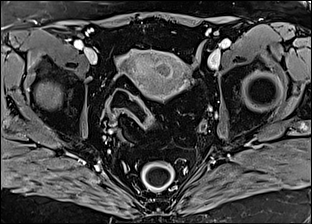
Picture 1: Axial slice of a post-contrast fat-suppressed T1-weighted MRI.
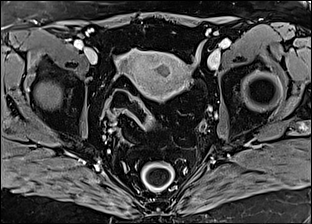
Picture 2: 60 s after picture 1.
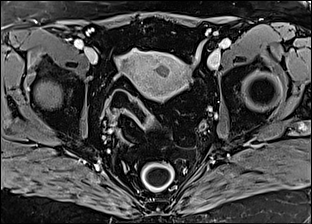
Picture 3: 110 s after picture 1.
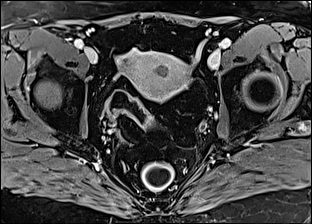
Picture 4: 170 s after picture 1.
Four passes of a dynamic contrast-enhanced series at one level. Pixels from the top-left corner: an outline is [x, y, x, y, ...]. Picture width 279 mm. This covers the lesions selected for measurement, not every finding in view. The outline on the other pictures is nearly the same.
FINDINGS: Uterus with the tumor inside it: 73 × 44 mm; outline [134, 47, 141, 52, 156, 51, 169, 54, 189, 66, 191, 70, 191, 82, 186, 89, 163, 102, 148, 99, 119, 70, 114, 57, 127, 52].
IMPRESSION: Pathology of the tumor in the uterus: endometrial carcinoma, endometrioid type.